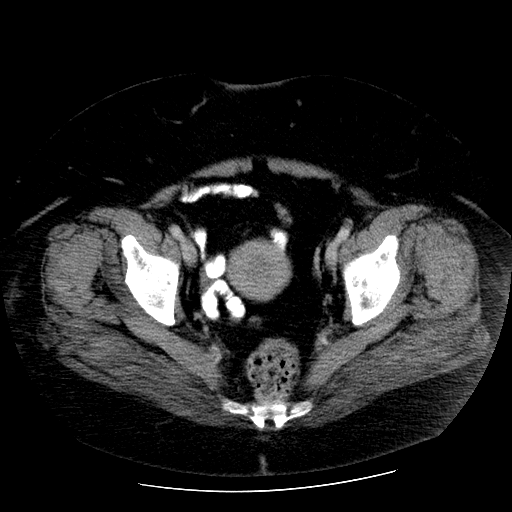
Picture 1: Contrast-enhanced CT, axial slice, soft-tissue window (W 300, L 70).
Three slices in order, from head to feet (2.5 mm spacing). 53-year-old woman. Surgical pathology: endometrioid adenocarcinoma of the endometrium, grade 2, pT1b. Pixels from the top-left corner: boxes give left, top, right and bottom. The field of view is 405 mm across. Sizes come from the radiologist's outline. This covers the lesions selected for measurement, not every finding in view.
FINDINGS: The picture shows a uterine tumor, 32 mm in long axis; <box>240 252 278 288</box>.
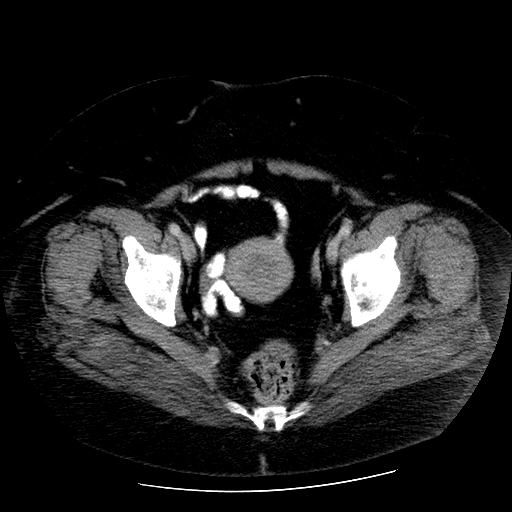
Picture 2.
FINDINGS: Uterine tumor: 37 mm in long axis; <box>237 250 281 290</box>.
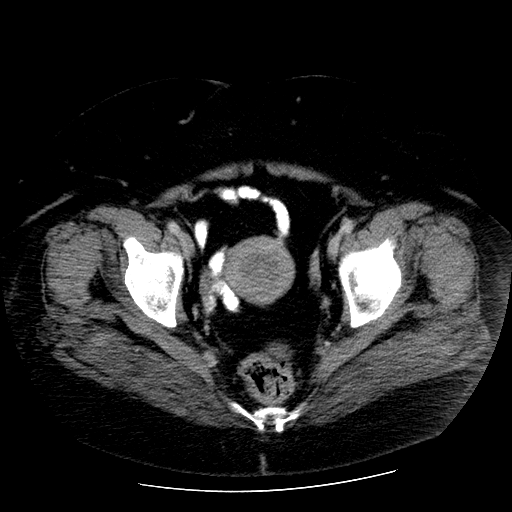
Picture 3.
FINDINGS: Uterine tumor: 39 × 36 mm; <box>237 247 284 291</box>.